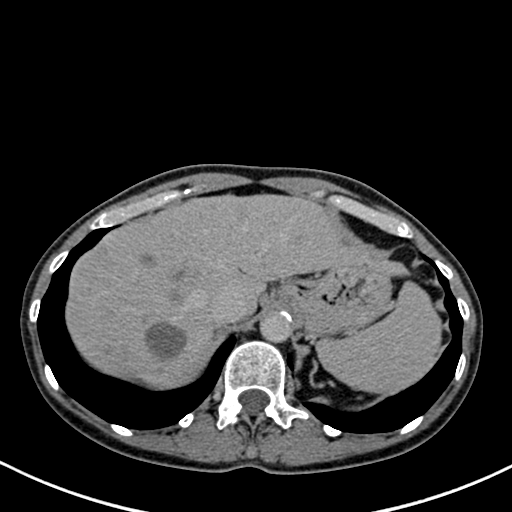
Contrast-enhanced CT, axial slice, soft-tissue window (W 360, L 60).
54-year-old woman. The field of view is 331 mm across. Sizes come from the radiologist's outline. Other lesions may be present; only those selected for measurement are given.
Mass in the liver (no. 1): 31 × 28 mm, about 25 HU. The picture shows the edge of the mass in the liver (no. 2), 17 × 17 mm.